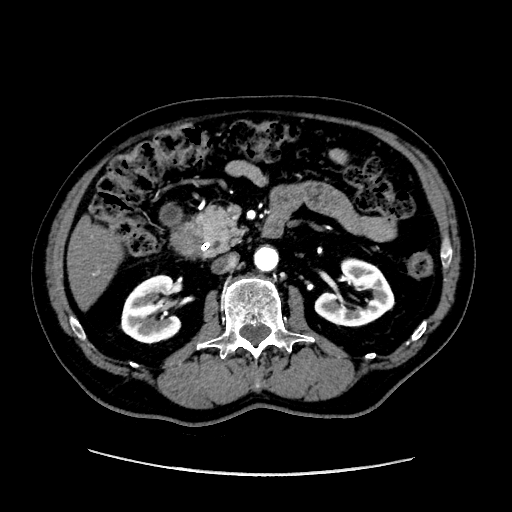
Picture 1: Axial slice of a contrast-enhanced CT (arterial phase), soft-tissue window.
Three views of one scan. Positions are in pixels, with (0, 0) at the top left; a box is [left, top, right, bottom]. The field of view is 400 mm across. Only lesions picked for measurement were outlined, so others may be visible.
- Mass in the head of the pancreas: 20 × 11 mm; box [188, 220, 201, 244]
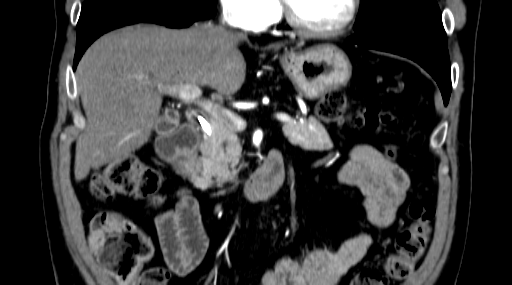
Picture 2: Arterial-phase CT, coronal reformat, soft-tissue window.
- Mass in the head of the pancreas: 14 × 14 mm; box [188, 159, 202, 172]
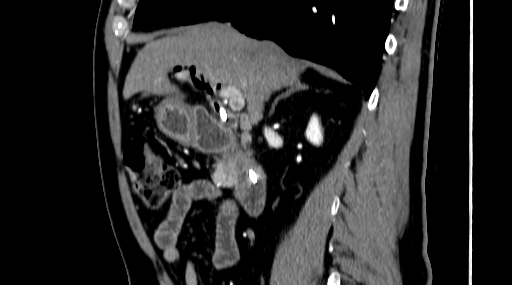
Picture 3: Sagittal reformat of an arterial-phase CT, soft-tissue window (W 300, L 70).
- Mass in the head of the pancreas: 22 mm in long axis; box [217, 159, 244, 172]
Whole mass in the head of the pancreas: 20 × 11 × 11 mm (long axis, short axis, height); volume about 1.6 mL.
Tissue diagnosis of the mass in the head of the pancreas: ductal adenocarcinoma of the pancreas.